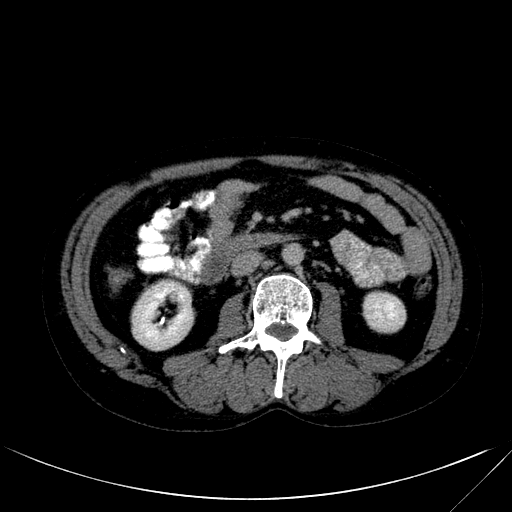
Axial slice of a contrast-enhanced CT, soft-tissue window (W 300, L 70).
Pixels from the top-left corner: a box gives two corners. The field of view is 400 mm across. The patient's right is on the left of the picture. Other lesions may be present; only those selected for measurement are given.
Retroperitoneal lymph node: 12 × 8 mm; box x1=261 y1=259 x2=275 y2=269.